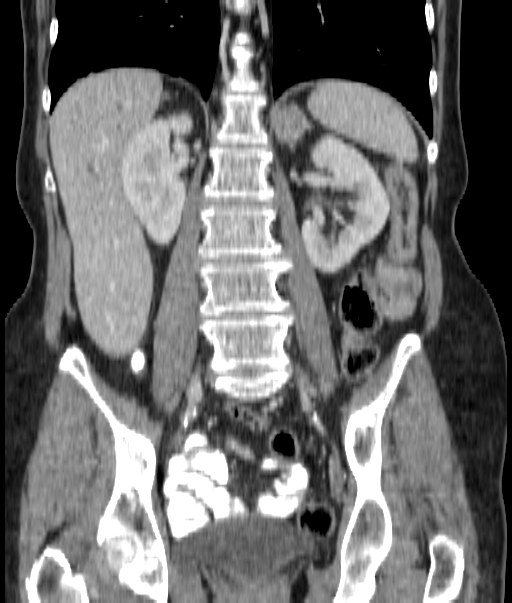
CT, coronal reformat, soft-tissue window (W 400, L 50).
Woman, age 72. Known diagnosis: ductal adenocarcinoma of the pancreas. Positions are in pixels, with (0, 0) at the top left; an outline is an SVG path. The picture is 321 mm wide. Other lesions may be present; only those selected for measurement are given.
A left adrenal mass is seen (25 mm in long axis, mean 75 HU); outline M287 105L297 106L306 122L305 132L297 142L293 143L281 142L271 131L275 112Z.